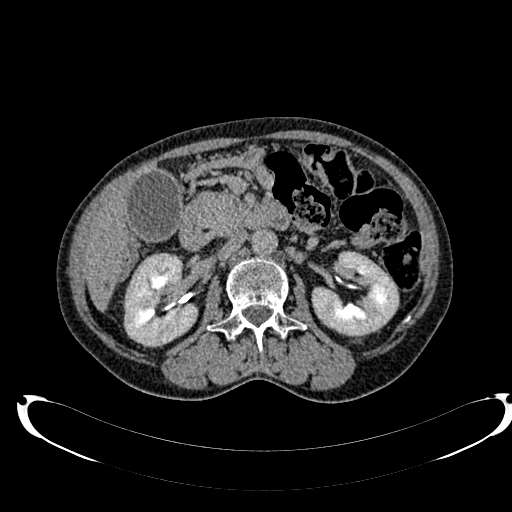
Axial slice of a contrast-enhanced CT, soft-tissue window.
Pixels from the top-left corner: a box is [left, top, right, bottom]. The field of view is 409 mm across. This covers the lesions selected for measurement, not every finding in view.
Selected for measurement: A tumor in the head of the pancreas is seen (27 × 20 mm); box [214, 194, 243, 223].
The tumor in the head of the pancreas proved to be pancreatic ductal adenocarcinoma.